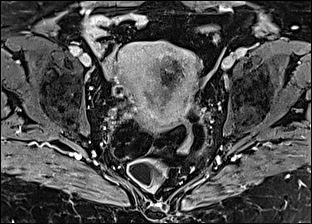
Picture 1: Axial slice of a post-contrast fat-suppressed T1-weighted MRI.
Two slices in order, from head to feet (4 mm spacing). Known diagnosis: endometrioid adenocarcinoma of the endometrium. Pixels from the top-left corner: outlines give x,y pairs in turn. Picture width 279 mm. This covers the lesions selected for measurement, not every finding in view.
FINDINGS: The picture shows the tumor-bearing uterus, 81 × 74 mm; outline (164,40,194,54,200,77,196,94,184,114,175,120,154,124,137,116,126,101,117,76,117,57,125,46).
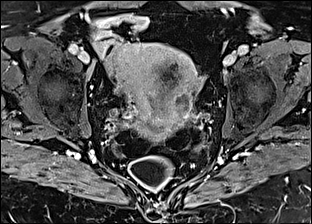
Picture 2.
FINDINGS: The picture shows the tumor-bearing uterus, 84 mm in long axis; outline (139,43,162,43,191,58,198,80,193,101,180,121,159,127,148,124,137,115,123,93,114,68,115,54,120,48).